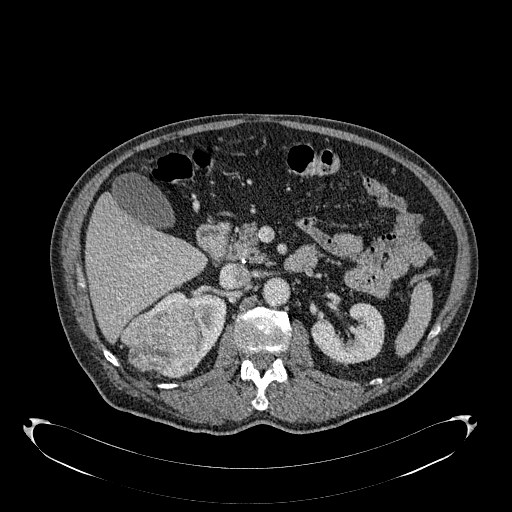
Axial slice of a contrast-enhanced CT (venous phase), soft-tissue window.
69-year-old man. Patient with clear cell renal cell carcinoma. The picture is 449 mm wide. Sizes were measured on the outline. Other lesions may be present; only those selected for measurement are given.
- Mass in the right kidney: 73 mm in long axis